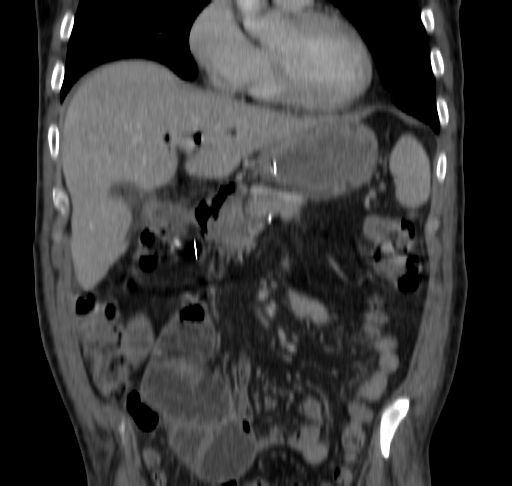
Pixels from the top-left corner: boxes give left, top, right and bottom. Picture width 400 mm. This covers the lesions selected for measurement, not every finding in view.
- Tumor in the pancreas: 42 × 25 mm; <box>221 214 266 255</box>
The tumor in the pancreas proved to be pancreatic ductal adenocarcinoma.
Contrast-enhanced CT, coronal reformat, soft-tissue window.